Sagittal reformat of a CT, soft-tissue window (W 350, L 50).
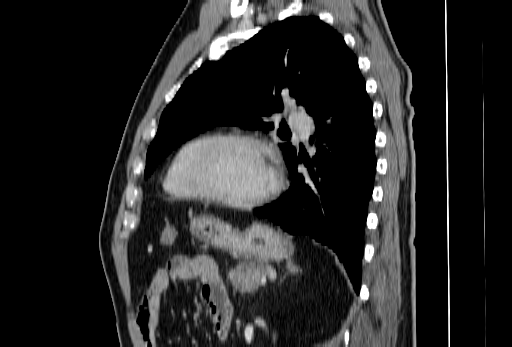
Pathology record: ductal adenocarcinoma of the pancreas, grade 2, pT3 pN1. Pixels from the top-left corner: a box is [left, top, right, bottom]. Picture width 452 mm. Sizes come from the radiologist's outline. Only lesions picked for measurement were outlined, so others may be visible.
Selected for measurement: The picture shows a tumor in the body of the pancreas, 3.3 × 2.6 cm, mean 50 HU; box [230, 259, 267, 288].